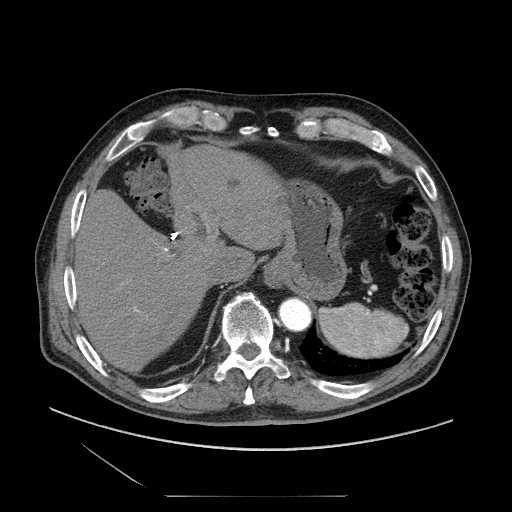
Picture 1: Arterial-phase CT, axial slice, soft-tissue window (W 400, L 50).
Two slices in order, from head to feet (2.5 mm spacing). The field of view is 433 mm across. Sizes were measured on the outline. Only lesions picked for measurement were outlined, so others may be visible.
FINDINGS: Lesion in the liver: 1.1 × 1.0 cm, about 20 HU.
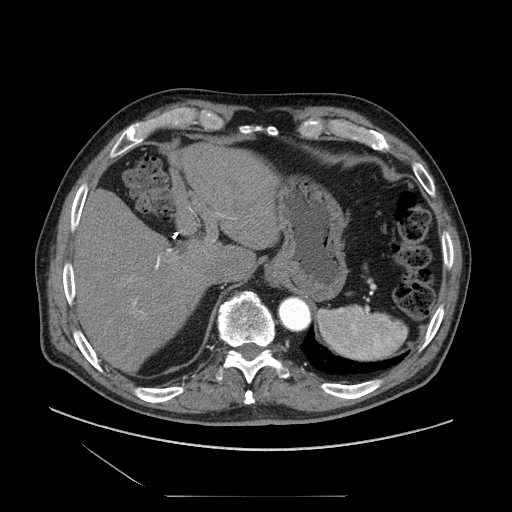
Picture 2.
FINDINGS: Edge of the lesion in the liver: 0.9 cm in long axis.